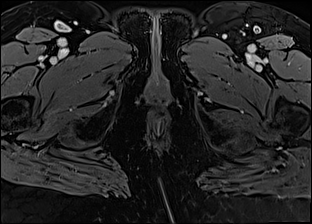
Picture 1: Axial slice of a post-contrast fat-suppressed T1-weighted MRI. 279 mm wide.
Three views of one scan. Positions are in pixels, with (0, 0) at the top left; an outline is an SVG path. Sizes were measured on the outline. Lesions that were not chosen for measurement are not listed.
FINDINGS: Right inguinal lymph node: 1.0 cm in short axis; outline M57 19L72 28L71 31H57L54 28V21Z.
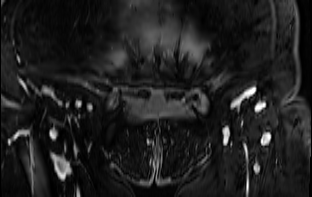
Picture 2: Coronal reformat of a post-contrast fat-suppressed T1-weighted MRI. 279 mm wide.
FINDINGS: A right inguinal lymph node is seen (1.4 cm in short axis); outline M51 152L60 155L69 163L71 171L64 180H60L55 171L50 155Z.
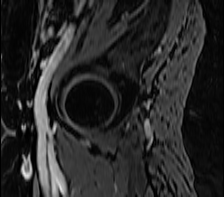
Picture 3: Sagittal reformat of a post-contrast fat-suppressed T1-weighted MRI. 200 mm wide.
FINDINGS: Right inguinal lymph node: 1.2 cm in short axis; outline M29 155L32 167V174L30 180H26L21 173L20 168L23 159Z.
In three dimensions the right inguinal lymph node is 1.8 × 1.0 × 2.6 cm (long axis, short axis, height), with a volume near 2.1 mL.